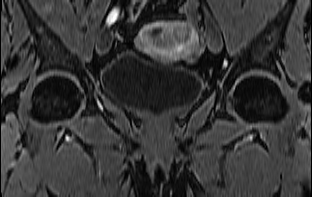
Post-contrast fat-suppressed T1-weighted MRI, coronal reformat.
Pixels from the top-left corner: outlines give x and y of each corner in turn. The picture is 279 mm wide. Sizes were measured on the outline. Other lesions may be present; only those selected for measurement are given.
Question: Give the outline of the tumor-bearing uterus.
Answer: <outline>184 20 195 25 204 47 176 64 160 64 159 61 136 48 134 41 143 25 148 22</outline>, 63 × 40 mm.
The tumor in the uterus proved to be endometrioid adenocarcinoma of the endometrium.